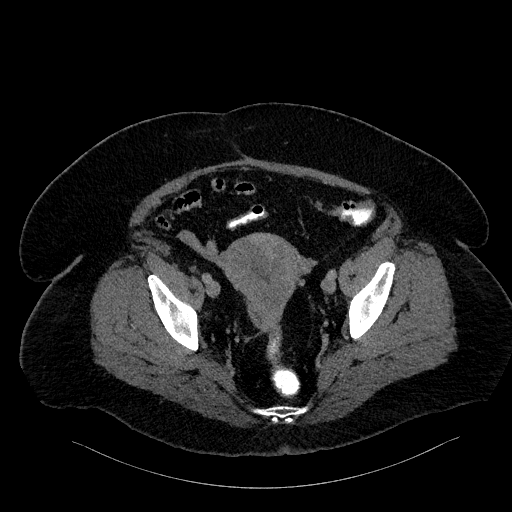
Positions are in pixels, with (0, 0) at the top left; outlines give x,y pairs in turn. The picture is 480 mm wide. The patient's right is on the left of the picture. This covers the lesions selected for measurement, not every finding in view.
- Tumor-bearing uterus: 9.1 × 7.8 cm, about 55 HU; outline (260,232,278,235,289,241,305,257,308,270,296,280,278,321,267,328,250,299,235,288,219,263,219,255,231,243,246,235)
Pathology of the tumor in the uterus: endometrial carcinoma, endometrioid type.
CT, axial slice, soft-tissue window (W 400, L 90).